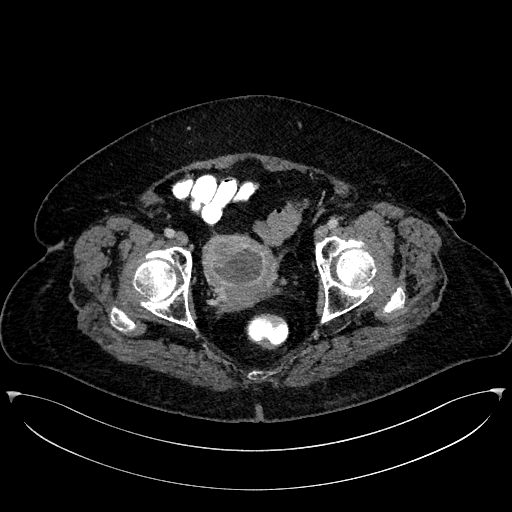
Picture 1: Contrast-enhanced CT (venous phase), axial slice, soft-tissue window (W 360, L 60).
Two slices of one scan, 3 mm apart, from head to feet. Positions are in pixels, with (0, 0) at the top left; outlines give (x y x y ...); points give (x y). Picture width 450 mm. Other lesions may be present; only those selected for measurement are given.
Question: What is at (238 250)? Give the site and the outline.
Answer: Tumor-bearing uterus, 72 × 65 mm; outline (217 234 244 235 266 245 274 255 277 262 276 277 269 291 257 302 238 309 227 309 218 303 214 286 204 275 201 257 205 241).
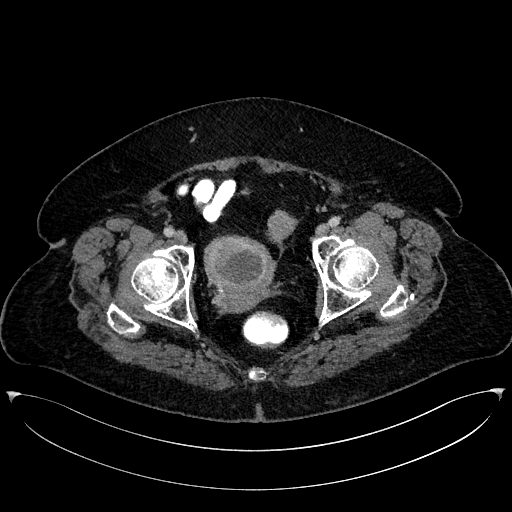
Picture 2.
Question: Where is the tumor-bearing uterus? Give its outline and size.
Answer: Outline (238 236 250 239 267 250 274 272 268 290 248 309 233 312 222 310 216 305 217 287 207 273 204 252 211 240 219 237), 69 mm in long axis.
The tumor in the uterus proved to be endometrioid endometrial carcinoma.